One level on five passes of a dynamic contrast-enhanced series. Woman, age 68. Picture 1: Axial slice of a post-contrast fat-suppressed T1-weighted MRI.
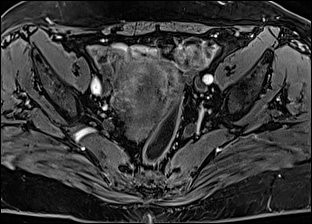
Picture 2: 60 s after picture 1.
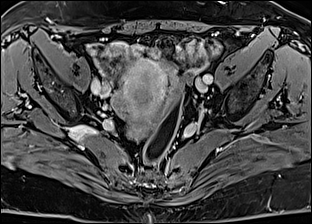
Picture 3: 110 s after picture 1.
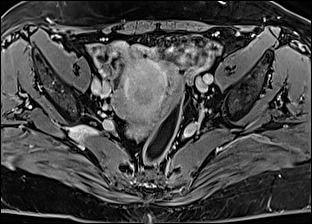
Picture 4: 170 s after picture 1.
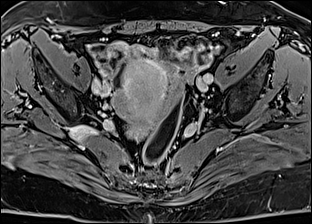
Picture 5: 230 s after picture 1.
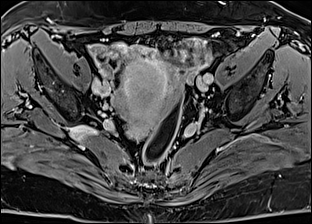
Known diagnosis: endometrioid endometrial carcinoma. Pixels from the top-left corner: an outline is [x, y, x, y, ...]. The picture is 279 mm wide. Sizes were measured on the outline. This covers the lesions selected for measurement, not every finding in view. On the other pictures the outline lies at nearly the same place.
- Uterus: 58 mm in long axis; outline [140, 59, 149, 59, 157, 61, 166, 74, 166, 91, 154, 119, 141, 123, 132, 118, 128, 108, 124, 74, 126, 67]
Compared with picture 1, the uterus has a signal of 1.7× on picture 2, 1.7× on picture 3, 1.7× on picture 4 and 1.7× on picture 5.